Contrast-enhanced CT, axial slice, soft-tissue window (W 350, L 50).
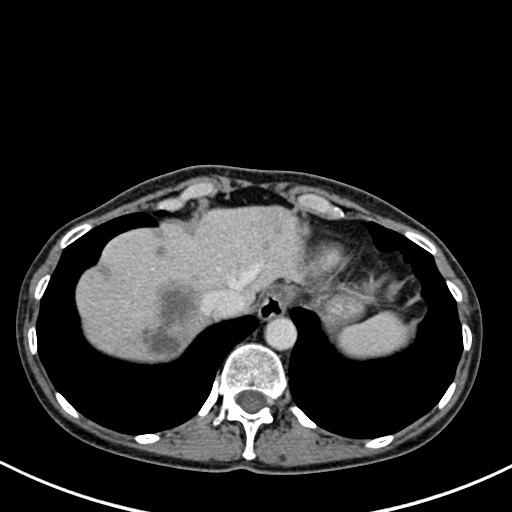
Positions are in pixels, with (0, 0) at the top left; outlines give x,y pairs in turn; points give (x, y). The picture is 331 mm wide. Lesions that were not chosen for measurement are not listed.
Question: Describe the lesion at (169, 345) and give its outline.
Answer: Mass in the liver (no. 1), 2.4 × 2.0 cm, averaging 25 HU; outline (162,327,181,341,181,350,176,357,166,360,157,360,147,353,147,338,153,328).
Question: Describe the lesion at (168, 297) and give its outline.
Answer: Mass in the liver (no. 2), 3.4 cm in long axis, averaging 45 HU; outline (169,277,180,277,188,279,195,287,199,296,199,308,187,323,173,327,165,326,154,313,153,296,161,280).